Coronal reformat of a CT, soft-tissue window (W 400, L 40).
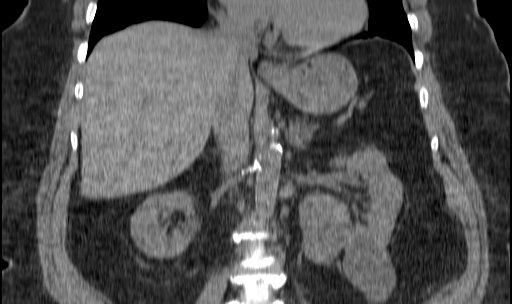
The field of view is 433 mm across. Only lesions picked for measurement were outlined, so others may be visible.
FINDINGS:
1. The picture shows a lesion in the left adrenal gland, 17 × 15 mm, about 0 HU.
2. A mass in the left kidney is seen (63 × 40 mm, about 25 HU).
IMPRESSION: Pathology of the mass in the left kidney: clear cell RCC.